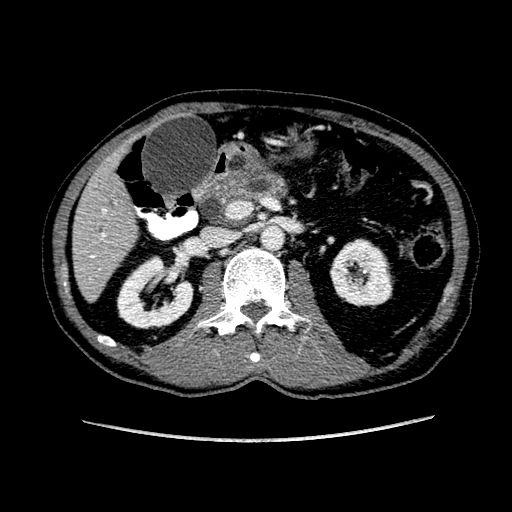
Picture 1: Axial slice of a contrast-enhanced CT (venous phase), soft-tissue window.
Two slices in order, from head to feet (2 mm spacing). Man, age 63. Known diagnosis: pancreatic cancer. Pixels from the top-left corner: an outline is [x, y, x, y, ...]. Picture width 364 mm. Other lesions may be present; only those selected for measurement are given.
FINDINGS: The picture shows a mass in the pancreas, 3.1 cm in long axis; outline [238, 153, 255, 159, 266, 168, 256, 177, 237, 184, 230, 183, 224, 177, 229, 160].
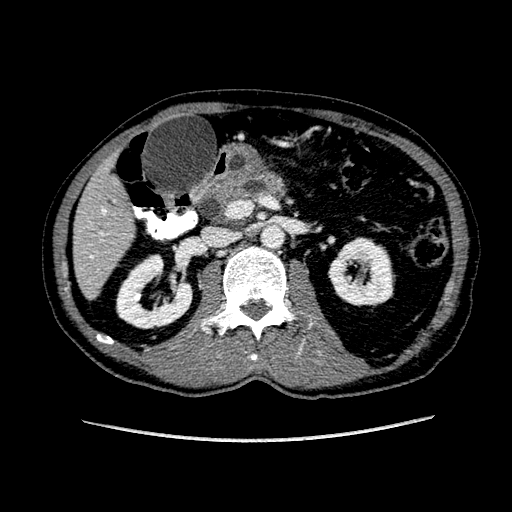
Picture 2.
FINDINGS: Mass in the pancreas: 3.1 × 2.4 cm; outline [237, 143, 249, 143, 255, 148, 261, 163, 261, 169, 252, 180, 232, 182, 227, 170, 231, 148, 233, 144].